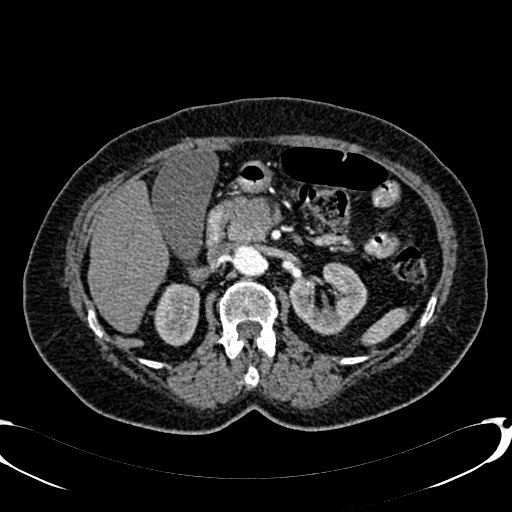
Picture 1: Axial slice of a contrast-enhanced CT, soft-tissue window (W 350, L 50).
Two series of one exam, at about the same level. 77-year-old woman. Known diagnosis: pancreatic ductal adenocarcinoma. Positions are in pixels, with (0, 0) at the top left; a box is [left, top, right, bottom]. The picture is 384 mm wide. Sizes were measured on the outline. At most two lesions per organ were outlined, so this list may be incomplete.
A pancreatic head mass is seen (38 × 22 mm, mean 55 HU); box [224, 198, 273, 227].
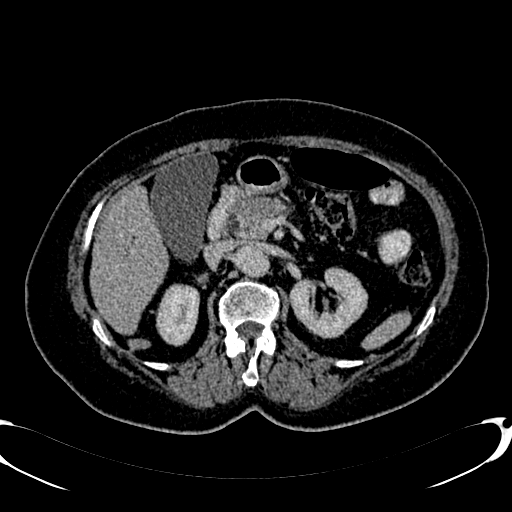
Picture 2: Axial slice of a contrast-enhanced CT, soft-tissue window (W 300, L 70).
The picture shows a pancreatic head mass, 35 mm in long axis, about 60 HU; box [229, 195, 274, 226].
Mean attenuation of the pancreatic head mass: 55 HU on picture 1 and 60 HU on picture 2.